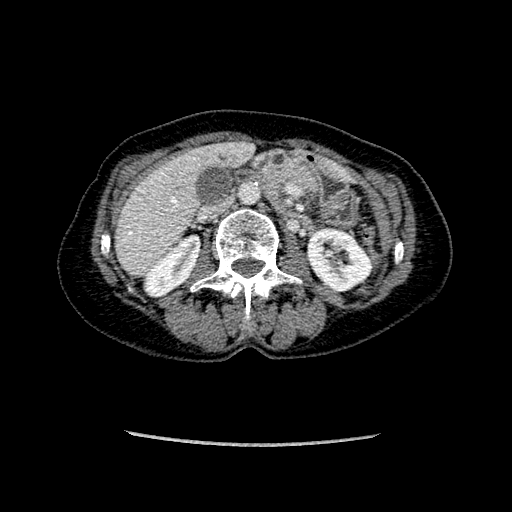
Picture 1: Axial slice of a contrast-enhanced CT, soft-tissue window.
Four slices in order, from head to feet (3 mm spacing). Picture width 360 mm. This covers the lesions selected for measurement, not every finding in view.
Pancreatic mass: 40 × 27 mm.
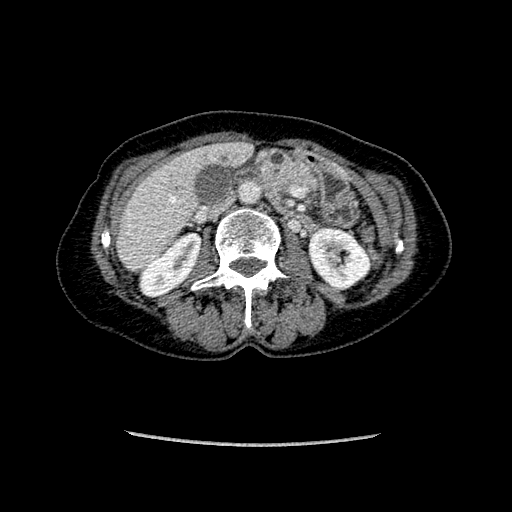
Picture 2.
A pancreatic mass is seen (39 × 26 mm).
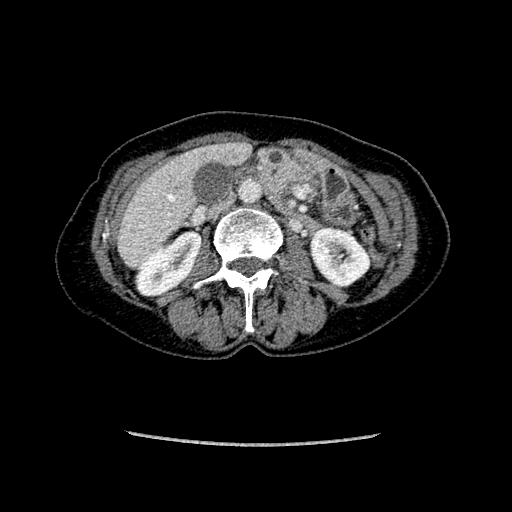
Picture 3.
A pancreatic mass is seen (35 × 27 mm).
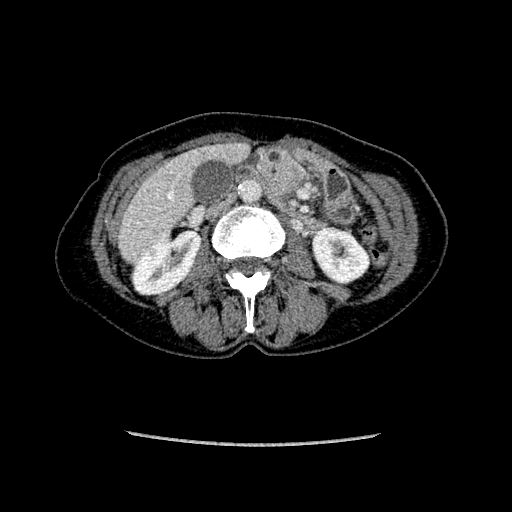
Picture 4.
A pancreatic mass is seen (34 × 26 mm).
The pancreatic mass proved to be pancreatic ductal adenocarcinoma.